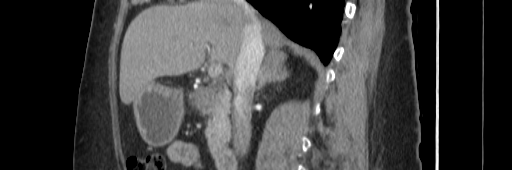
TECHNIQUE: Sagittal reformat of an arterial-phase CT, soft-tissue window.
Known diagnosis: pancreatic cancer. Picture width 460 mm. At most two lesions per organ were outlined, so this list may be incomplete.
FINDINGS: The picture shows a tumor in the pancreas, 26 × 13 mm.